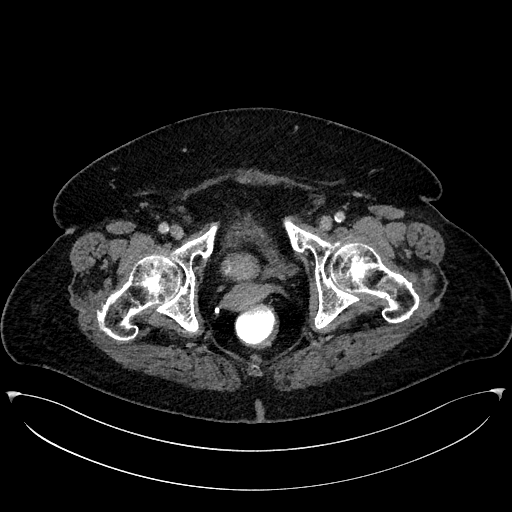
Picture 1: Axial slice of a contrast-enhanced CT (venous phase), soft-tissue window (W 360, L 60).
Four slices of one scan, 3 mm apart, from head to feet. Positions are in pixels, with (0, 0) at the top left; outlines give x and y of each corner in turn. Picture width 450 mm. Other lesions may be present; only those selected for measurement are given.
Uterus: 5.4 × 4.9 cm, mean 55 HU; <outline>231 253 250 253 258 259 260 265 256 283 270 285 270 292 267 296 250 306 241 309 227 309 222 307 221 299 235 283 222 273 221 262 224 256</outline>.
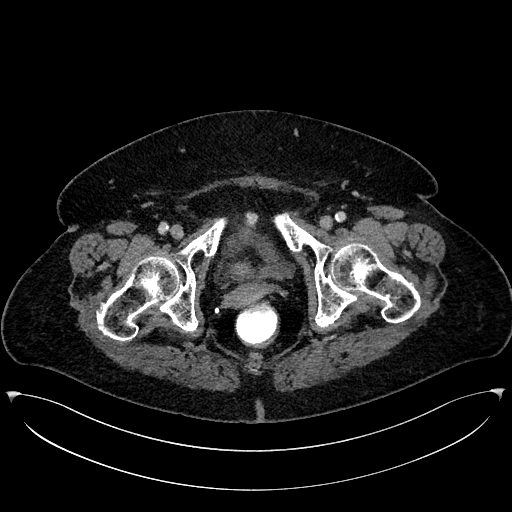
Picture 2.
The outer part of the uterus is seen (4.8 × 4.0 cm); <outline>247 262 255 268 259 280 272 285 271 291 249 305 227 308 222 305 223 297 237 287 229 273 230 266 234 263</outline>.
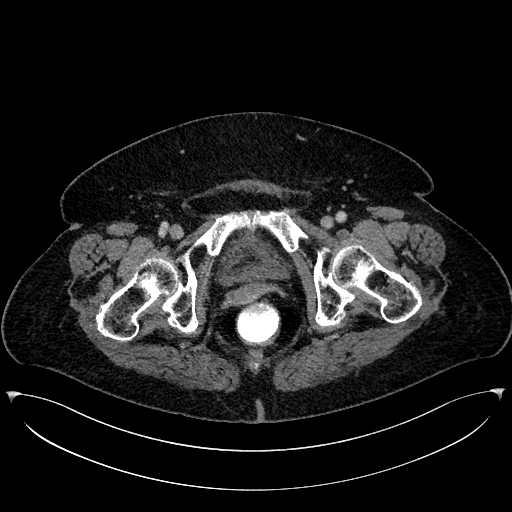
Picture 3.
The outer part of the uterus is seen (3.8 cm in long axis); <outline>248 280 259 280 266 286 263 294 244 303 228 303 225 299 227 292 238 288</outline>.
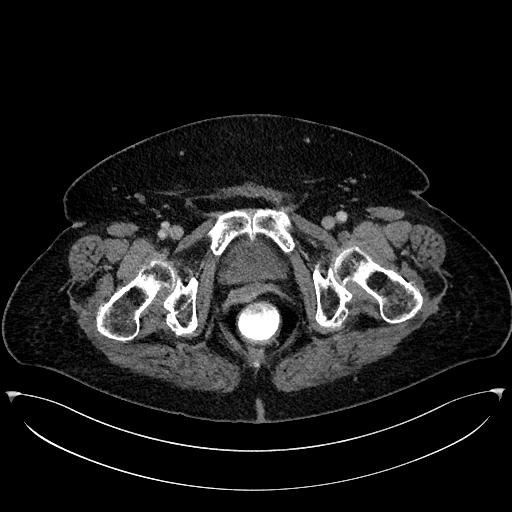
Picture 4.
The outer part of the uterus is seen (3.3 × 1.3 cm); <outline>259 282 263 285 263 289 260 294 242 301 231 301 228 297 229 291 250 283</outline>.